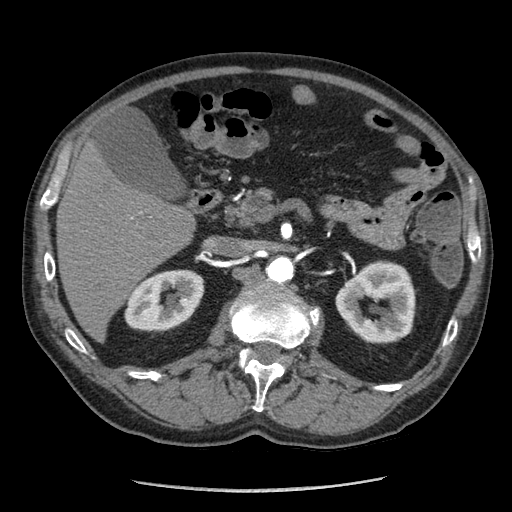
Axial slice of an arterial-phase CT, soft-tissue window (W 400, L 40).
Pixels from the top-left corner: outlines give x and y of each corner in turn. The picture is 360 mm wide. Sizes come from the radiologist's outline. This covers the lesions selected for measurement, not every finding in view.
- Tumor in the pancreas: 24 mm in long axis, about 25 HU; <outline>242 204 244 204 250 209 250 213 248 216 252 223 252 226 234 225 228 224 225 220 224 213 224 208 228 206 236 207</outline>
Tissue diagnosis of the tumor in the pancreas: pancreatic ductal adenocarcinoma.